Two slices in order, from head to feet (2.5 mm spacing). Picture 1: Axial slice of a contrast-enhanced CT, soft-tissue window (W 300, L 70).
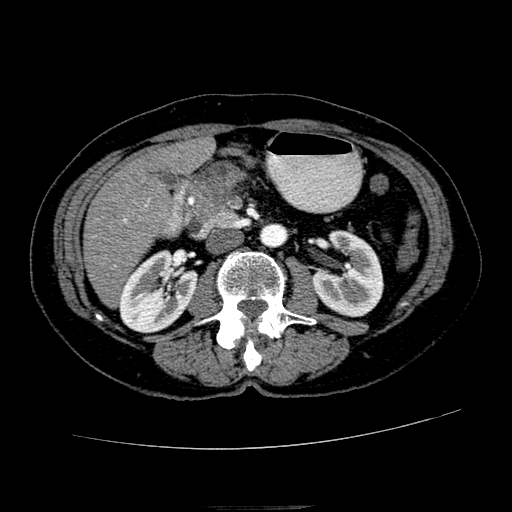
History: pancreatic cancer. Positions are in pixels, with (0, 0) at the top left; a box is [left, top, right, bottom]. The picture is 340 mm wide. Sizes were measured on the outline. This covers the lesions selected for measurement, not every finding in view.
- Lesion in the pancreas: 12 mm in long axis, mean 20 HU; box [213, 161, 229, 176]
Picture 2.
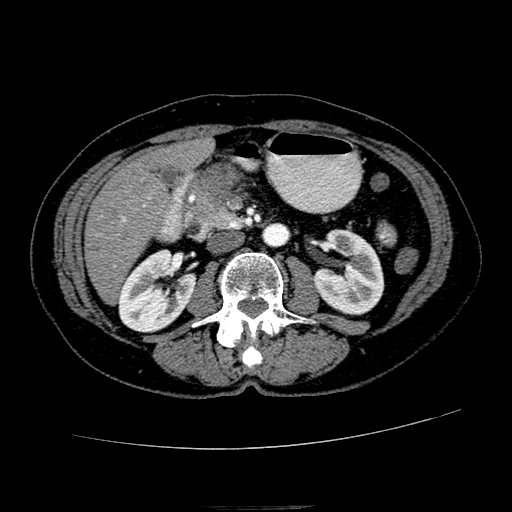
- Outer part of the lesion in the pancreas: 9 mm in long axis; box [215, 163, 227, 175]